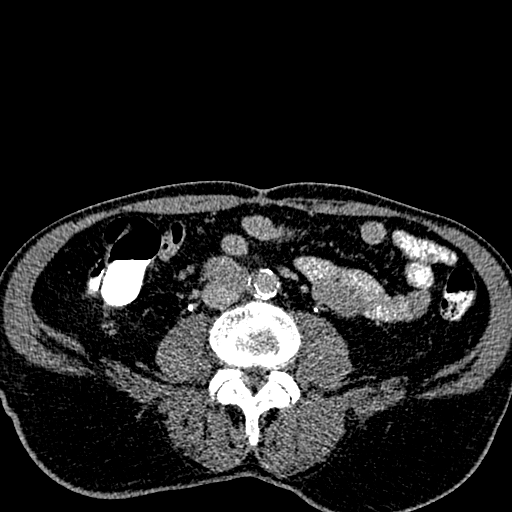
Delayed-phase CT, axial slice, soft-tissue window.
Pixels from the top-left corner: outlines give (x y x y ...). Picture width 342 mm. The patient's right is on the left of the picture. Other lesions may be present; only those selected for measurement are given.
- Para-aortic lymph node: 33 × 20 mm; outline (214 256 224 256 240 265 247 273 247 282 244 289 236 291 208 280 203 271 203 265 206 259)